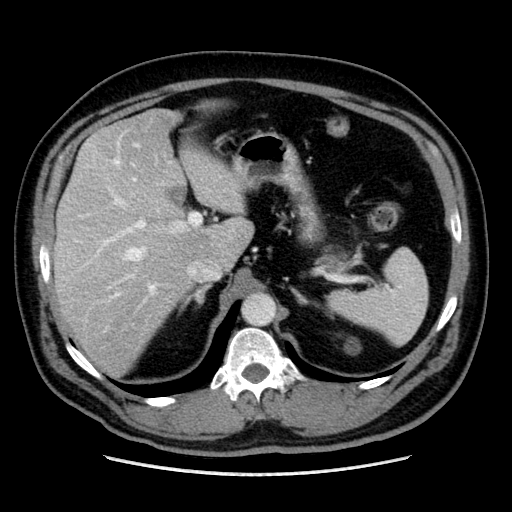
Picture 1: Axial slice of a CT, soft-tissue window.
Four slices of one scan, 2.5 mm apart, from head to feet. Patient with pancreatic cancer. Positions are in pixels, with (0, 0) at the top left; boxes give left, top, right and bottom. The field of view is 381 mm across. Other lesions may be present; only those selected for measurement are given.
FINDINGS: A tumor in the pancreas is seen (24 × 21 mm); <box>320 245 348 273</box>.
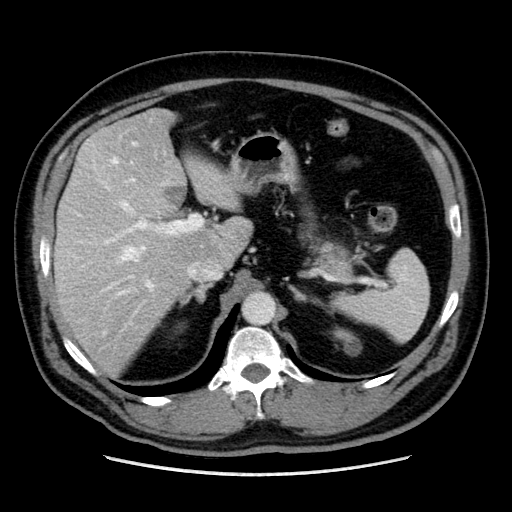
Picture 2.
FINDINGS: Tumor in the pancreas: 34 mm in long axis; <box>320 242 352 282</box>.
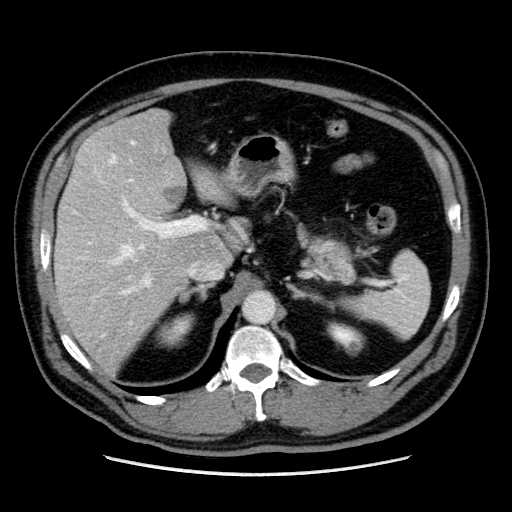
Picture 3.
FINDINGS: Tumor in the pancreas: 43 × 25 mm; <box>308 238 354 284</box>.
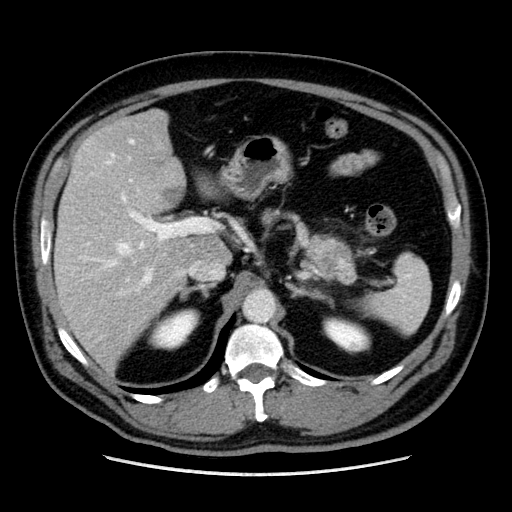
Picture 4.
FINDINGS: Tumor in the pancreas: 36 × 30 mm; <box>307 234 350 281</box>.